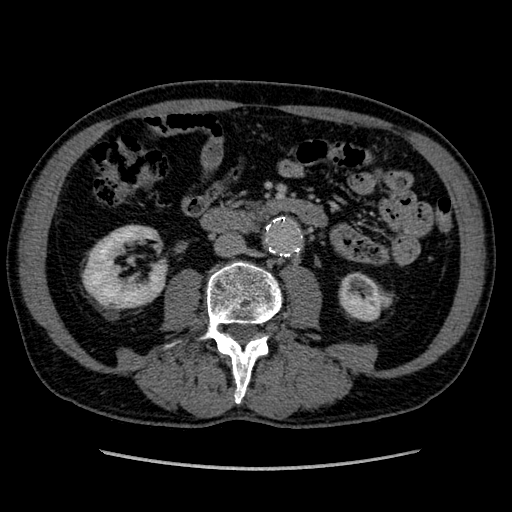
Picture 1: Axial slice of a CT, soft-tissue window.
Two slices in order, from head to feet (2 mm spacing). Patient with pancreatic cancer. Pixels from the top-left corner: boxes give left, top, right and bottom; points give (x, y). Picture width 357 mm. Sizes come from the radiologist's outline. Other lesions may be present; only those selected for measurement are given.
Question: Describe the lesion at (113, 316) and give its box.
Answer: Right renal lesion, 10 mm in long axis; <box>104 309 116 320</box>.
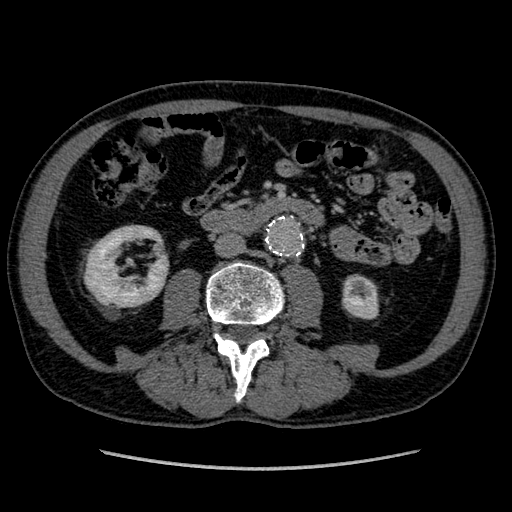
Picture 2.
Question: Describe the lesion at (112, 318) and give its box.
Answer: Right renal lesion, 11 mm in long axis; <box>104 308 119 321</box>.